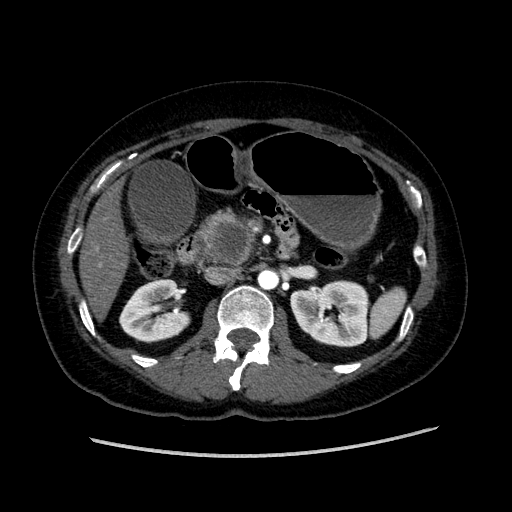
TECHNIQUE: Contrast-enhanced CT, axial slice, soft-tissue window (W 450, L 110).
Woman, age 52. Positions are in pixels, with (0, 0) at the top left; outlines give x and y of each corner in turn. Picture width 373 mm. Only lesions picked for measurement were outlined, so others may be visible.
FINDINGS: Pancreatic head mass: 30 mm in long axis; <outline>225 222 231 222 241 225 247 231 248 239 242 253 238 258 222 259 218 258 213 252 213 233 216 227</outline>.
IMPRESSION: Pathology of the pancreatic head mass: ductal adenocarcinoma of the pancreas.